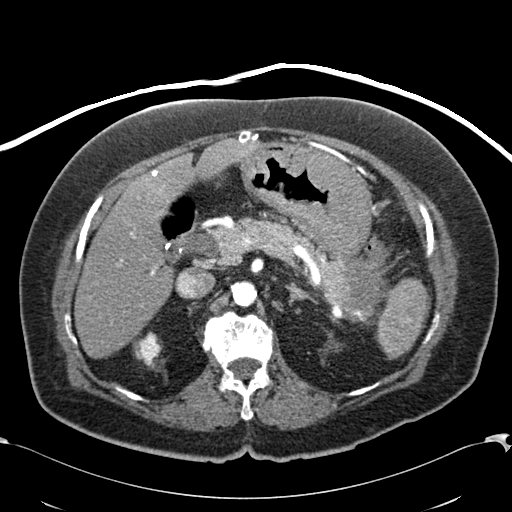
Picture 1: Contrast-enhanced CT, axial slice, soft-tissue window (W 400, L 40).
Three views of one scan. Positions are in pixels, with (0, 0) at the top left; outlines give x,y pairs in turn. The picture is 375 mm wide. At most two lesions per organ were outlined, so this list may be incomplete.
The picture shows a pancreatic tail mass, 47 × 28 mm, mean 45 HU; outline (350,259,374,266,384,283,371,316,363,315,359,309,354,311,359,318,357,322,347,319,343,312,343,301,349,287,344,265).
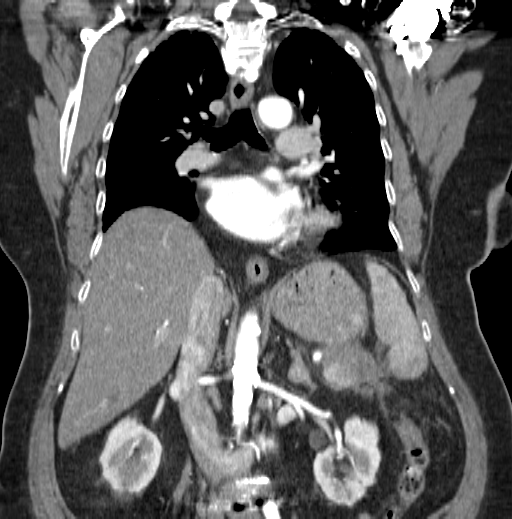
Picture 2: Coronal reformat of a contrast-enhanced CT, soft-tissue window (W 400, L 40).
Pancreatic tail mass: 47 × 33 mm, mean 50 HU; outline (335,344,359,344,382,367,378,373,356,387,346,387,348,368,334,362,323,362,321,350,323,347).
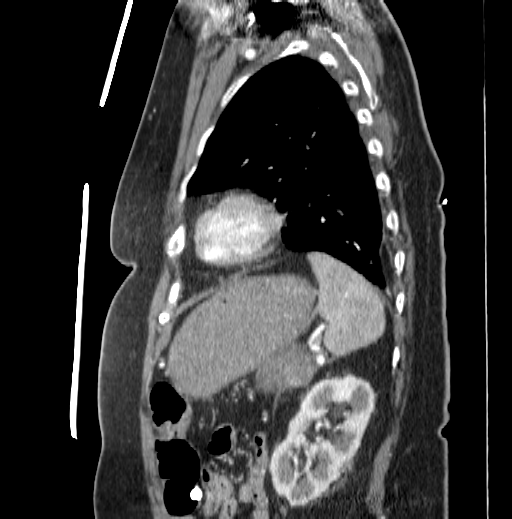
Picture 3: Sagittal reformat of a contrast-enhanced CT, soft-tissue window (W 400, L 40).
A pancreatic tail mass is seen (51 × 31 mm, mean 50 HU); outline (288,344,307,344,308,352,320,366,309,378,293,382,297,387,286,387,284,392,264,392,255,386,253,380,256,372,268,358).
Whole pancreatic tail mass: 47 × 28 × 36 mm (long axis, short axis, height); volume about 20 mL.
The pancreatic tail mass proved to be pancreatic ductal adenocarcinoma.